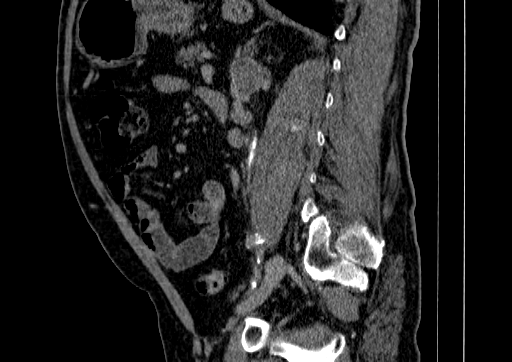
Sagittal reformat of a contrast-enhanced CT, soft-tissue window (W 400, L 90).
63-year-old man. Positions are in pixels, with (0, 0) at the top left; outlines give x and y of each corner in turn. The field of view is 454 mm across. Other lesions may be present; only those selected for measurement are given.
Lesions selected for measurement: A retroperitoneal lymph node (no. 1) is seen (19 × 16 mm, mean 60 HU); <outline>236 108 244 108 250 113 252 119 249 124 234 124 232 112</outline>. Retroperitoneal lymph node (no. 2): 36 × 32 mm, mean 40 HU; <outline>246 58 257 61 262 69 263 82 259 90 254 92 236 92 233 88 228 63 233 59</outline>. The picture shows a lesion in the left adrenal gland, 16 × 11 mm, mean 5 HU; <outline>249 44 256 44 257 52 255 55 247 57 241 53 242 49</outline>.